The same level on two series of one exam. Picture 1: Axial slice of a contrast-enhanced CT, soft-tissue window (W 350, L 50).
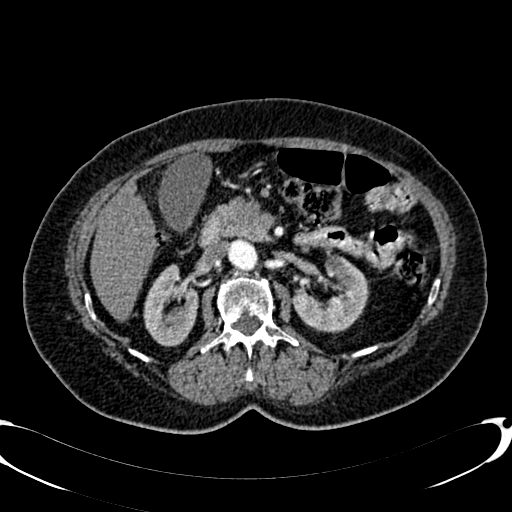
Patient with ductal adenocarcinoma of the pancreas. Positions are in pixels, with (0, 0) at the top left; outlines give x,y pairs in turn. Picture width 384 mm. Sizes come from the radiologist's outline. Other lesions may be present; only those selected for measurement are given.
Selected for measurement:
- Pancreatic head mass: 29 × 22 mm, averaging 50 HU; outline (241,197,265,207,267,210,267,214,264,220,249,227,240,227,232,220,229,214,229,208,236,198)
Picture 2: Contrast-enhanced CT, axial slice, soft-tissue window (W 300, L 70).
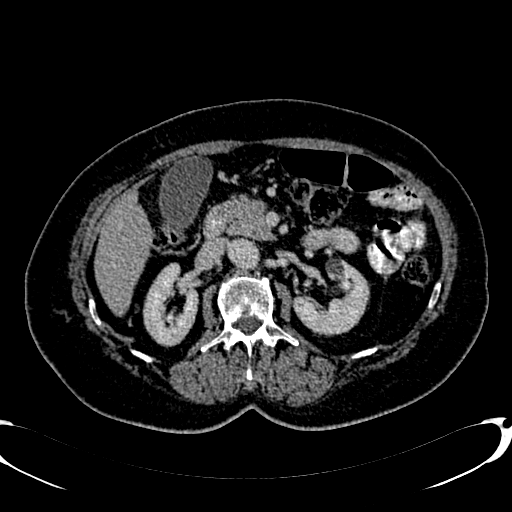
- Pancreatic head mass: 26 mm in long axis, about 70 HU; outline (240,196,244,196,250,200,257,200,265,205,266,207,266,212,262,218,257,220,243,220,237,218,235,216,234,213,234,201,236,197)
Mean attenuation of the pancreatic head mass: 50 HU on picture 1 and 70 HU on picture 2.